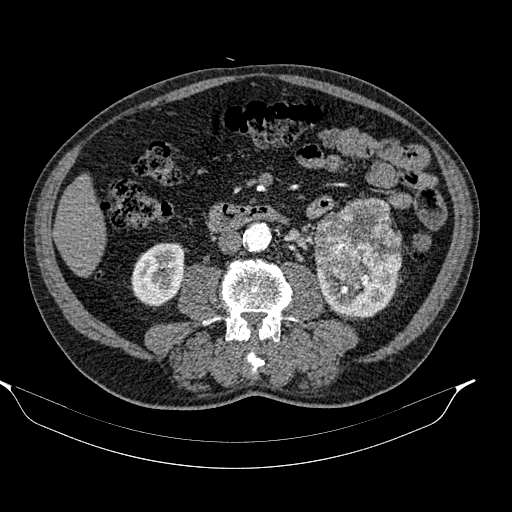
TECHNIQUE: Axial slice of a contrast-enhanced CT (arterial phase), soft-tissue window (W 400, L 40).
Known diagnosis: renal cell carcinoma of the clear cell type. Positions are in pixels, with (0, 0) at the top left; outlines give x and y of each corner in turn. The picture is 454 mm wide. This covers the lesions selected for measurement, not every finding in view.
FINDINGS: Left renal mass: 84 × 64 mm, averaging 70 HU; <outline>375 198 388 206 391 229 401 240 402 248 364 274 359 288 355 288 340 278 328 277 322 273 316 256 315 232 326 215 360 199</outline>.